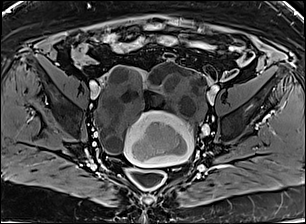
Picture 1: Post-contrast fat-suppressed T1-weighted MRI, axial slice. 328 mm wide.
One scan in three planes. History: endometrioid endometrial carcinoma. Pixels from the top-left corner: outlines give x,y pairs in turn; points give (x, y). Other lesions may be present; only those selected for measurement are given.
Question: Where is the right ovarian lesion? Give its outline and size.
Answer: Outline (119,65,140,73,143,107,123,133,122,150,112,154,106,153,101,144,94,115,109,73), 96 × 49 mm.
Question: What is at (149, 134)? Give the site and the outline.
Answer: Uterine tumor, 65 × 41 mm; outline (156,120,174,126,184,135,188,145,188,151,183,157,158,157,143,162,132,160,129,149,146,125).
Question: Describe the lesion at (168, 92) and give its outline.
Answer: Left ovarian lesion, 78 mm in long axis; outline (169,60,209,78,205,94,207,109,199,122,185,120,163,102,160,106,153,106,152,98,158,93,148,88,146,78,154,66).
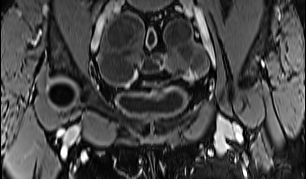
Picture 2: Post-contrast fat-suppressed T1-weighted MRI, coronal reformat. 328 mm wide.
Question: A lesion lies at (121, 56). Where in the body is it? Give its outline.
Answer: Right ovarian lesion, 85 × 47 mm; outline (128,9,136,13,143,22,143,53,134,67,136,76,132,83,126,87,117,87,104,81,100,74,97,57,101,37,108,21,117,13).
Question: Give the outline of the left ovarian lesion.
Answer: Outline (173,19,188,21,193,30,193,40,203,47,209,67,202,77,189,66,182,75,173,75,167,70,144,72,140,70,139,66,147,54,169,49,163,42,163,32), 76 × 61 mm.
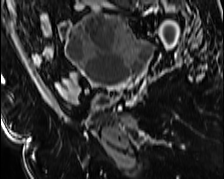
Picture 3: Sagittal reformat of a post-contrast fat-suppressed T1-weighted MRI. 240 mm wide.
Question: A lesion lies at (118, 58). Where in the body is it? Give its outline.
Answer: Right ovarian lesion, 95 × 81 mm; outline (87,13,120,15,137,38,147,41,153,48,147,70,132,72,129,81,120,85,93,87,66,57,66,37,70,28).
Whole right ovarian lesion: 98 × 49 mm across and 84 mm from top to bottom; volume about 180 mL.